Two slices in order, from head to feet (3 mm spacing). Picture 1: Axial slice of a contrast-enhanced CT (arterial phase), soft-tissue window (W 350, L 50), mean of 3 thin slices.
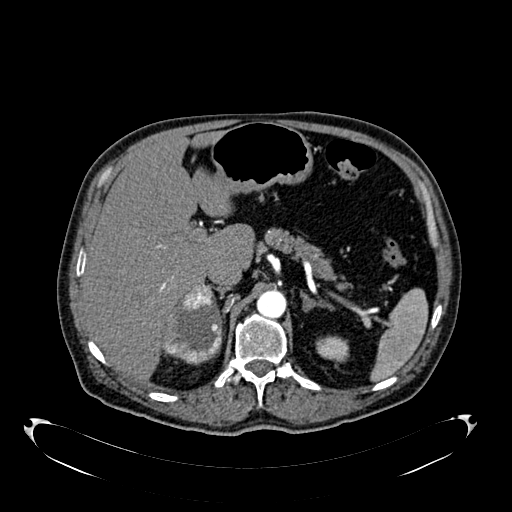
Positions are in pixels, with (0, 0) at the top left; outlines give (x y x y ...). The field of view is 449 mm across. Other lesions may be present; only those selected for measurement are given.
Selected for measurement: A tumor in the right kidney is seen (7.1 × 5.3 cm, mean 50 HU); outline (203 284 211 289 217 304 221 348 218 355 209 361 191 363 163 349 162 333 169 312 193 286).
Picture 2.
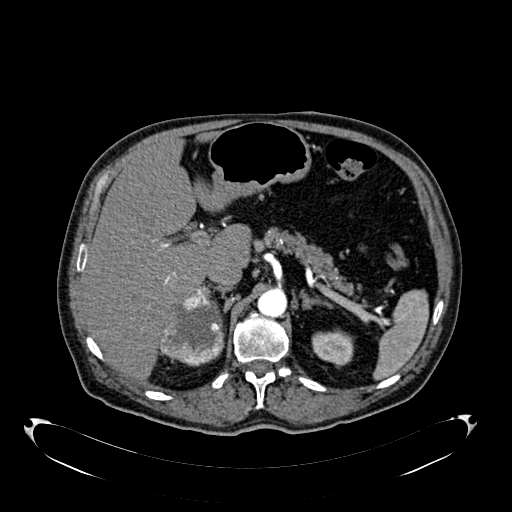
Tumor in the right kidney: 7.0 × 5.5 cm, mean 50 HU; outline (202 287 209 289 218 306 222 324 222 350 218 357 207 363 187 364 170 357 161 349 162 327 167 313 184 294).
The tumor in the right kidney proved to be clear cell RCC.